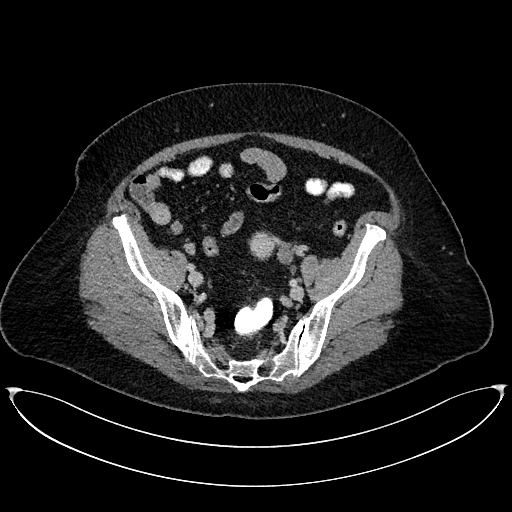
Picture 1: Venous-phase CT, axial slice, soft-tissue window (W 350, L 50).
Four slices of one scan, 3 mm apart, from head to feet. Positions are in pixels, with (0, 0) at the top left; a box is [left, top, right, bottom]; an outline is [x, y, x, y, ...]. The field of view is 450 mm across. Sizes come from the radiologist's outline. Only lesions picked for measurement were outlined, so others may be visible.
- Edge of the uterus: 2.4 × 2.3 cm; outline [260, 232, 264, 232, 270, 235, 274, 240, 275, 244, 273, 251, 269, 255, 264, 257, 257, 257, 255, 256, 251, 252, 249, 246, 249, 241, 251, 236, 254, 234]
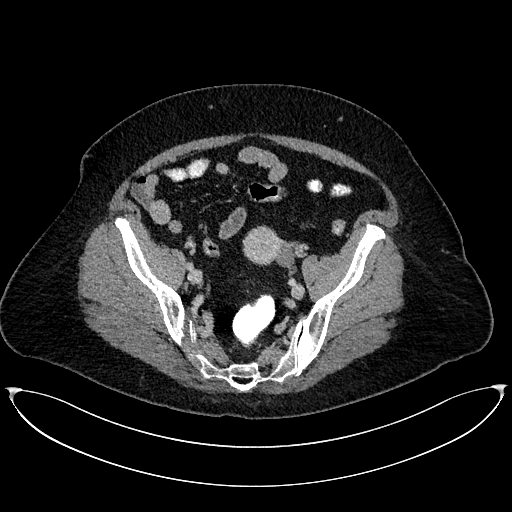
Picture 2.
- Outer part of the uterus: 3.5 × 3.4 cm; outline [260, 225, 274, 230, 281, 241, 280, 250, 276, 258, 266, 263, 256, 263, 244, 255, 242, 248, 242, 239, 247, 231, 253, 227]
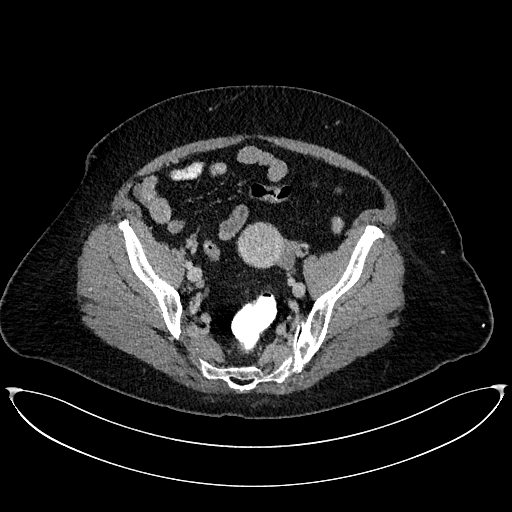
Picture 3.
| Finding | Details | Position |
|---|---|---|
| Edge of the pelvic lymph node | 0.7 × 0.5 cm | box [186, 284, 193, 290] |
| Outer part of the uterus | 4.4 cm in long axis | outline [260, 221, 264, 221, 277, 228, 284, 240, 284, 248, 281, 257, 274, 265, 263, 268, 256, 268, 249, 265, 239, 257, 236, 248, 236, 241, 239, 232, 248, 225] |
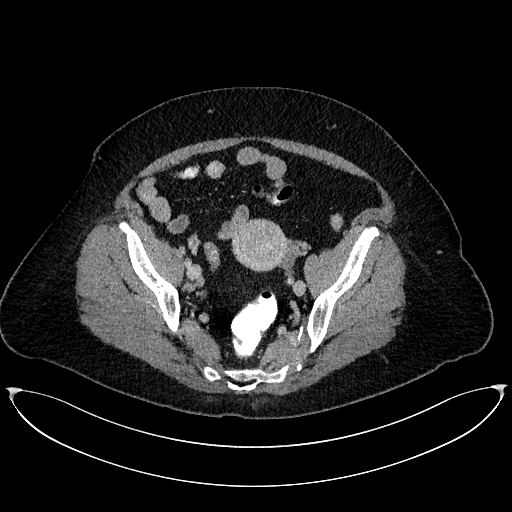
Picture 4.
| Finding | Details | Position |
|---|---|---|
| Pelvic lymph node | 1.4 × 0.9 cm, mean 65 HU | outline [188, 282, 195, 285, 195, 289, 193, 291, 182, 291, 181, 290, 184, 283] |
| Uterus | 4.9 × 4.6 cm, about 100 HU | outline [252, 219, 269, 220, 278, 224, 285, 238, 285, 249, 275, 266, 267, 270, 250, 269, 235, 257, 232, 249, 232, 236, 236, 227, 245, 221] |